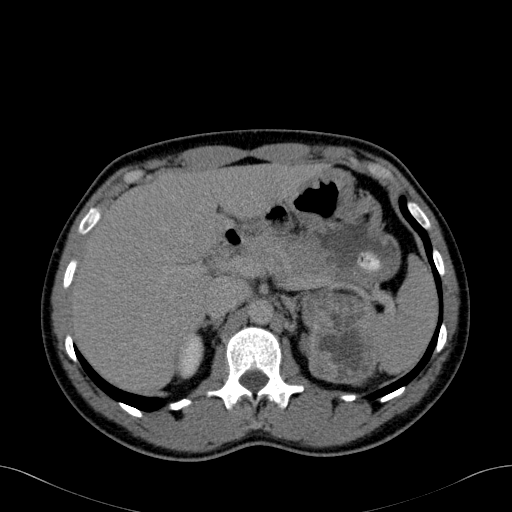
Picture 1: Axial slice of a contrast-enhanced CT (delayed phase), soft-tissue window (W 400, L 90).
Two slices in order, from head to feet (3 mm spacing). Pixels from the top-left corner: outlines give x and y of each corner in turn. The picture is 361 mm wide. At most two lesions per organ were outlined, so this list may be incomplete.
Measured lesion: Mass in the left kidney: 7.4 × 6.0 cm, mean 55 HU; <outline>327 291 344 294 367 302 374 307 376 348 374 370 363 385 351 386 320 378 310 369 300 349 299 340 308 329 301 314 305 299 313 293</outline>.
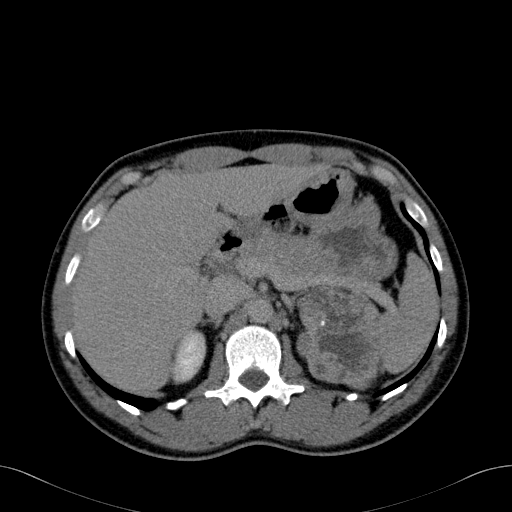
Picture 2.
Mass in the left kidney: 8.0 × 6.4 cm, about 55 HU; <outline>332 286 346 292 358 291 376 308 379 328 377 372 371 385 364 389 317 378 297 351 297 337 304 329 299 313 303 295 316 287</outline>.